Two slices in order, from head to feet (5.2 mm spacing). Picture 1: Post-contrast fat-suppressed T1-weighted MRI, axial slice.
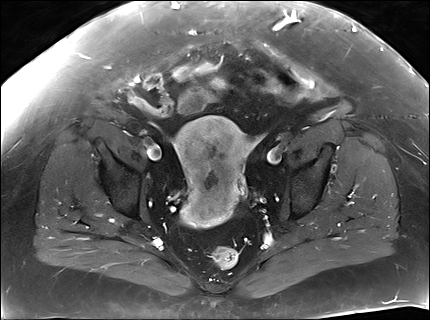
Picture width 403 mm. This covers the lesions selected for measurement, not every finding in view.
- Uterus with the tumor inside it: 110 × 69 mm
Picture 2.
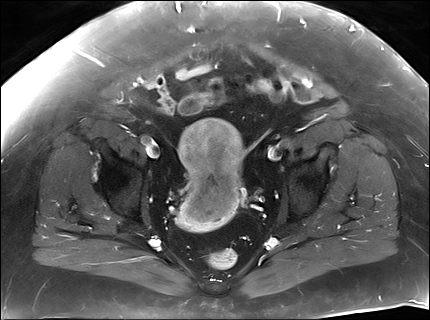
- Uterus with the tumor inside it: 110 × 62 mm
The tumor in the uterus proved to be endometrioid endometrial carcinoma.